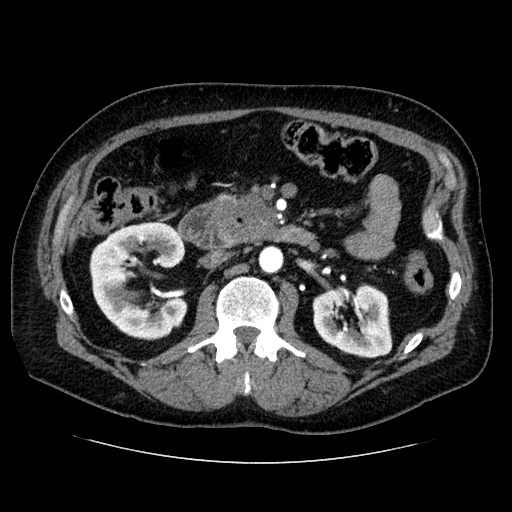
Picture 1: Axial slice of an arterial-phase CT, soft-tissue window (W 350, L 50).
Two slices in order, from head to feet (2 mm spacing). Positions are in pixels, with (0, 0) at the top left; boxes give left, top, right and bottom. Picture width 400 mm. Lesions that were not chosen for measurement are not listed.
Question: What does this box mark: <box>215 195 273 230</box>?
Answer: Mass in the head of the pancreas, 4.7 × 2.5 cm.
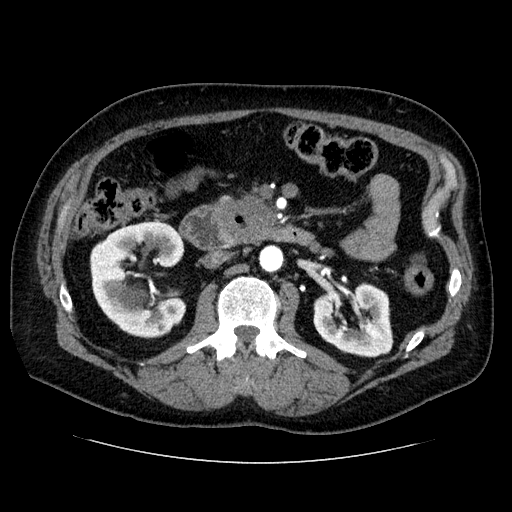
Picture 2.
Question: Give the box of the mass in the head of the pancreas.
Answer: <box>219 196 273 228</box>, 4.3 × 2.5 cm.
Pathology of the mass in the head of the pancreas: pancreatic ductal adenocarcinoma.